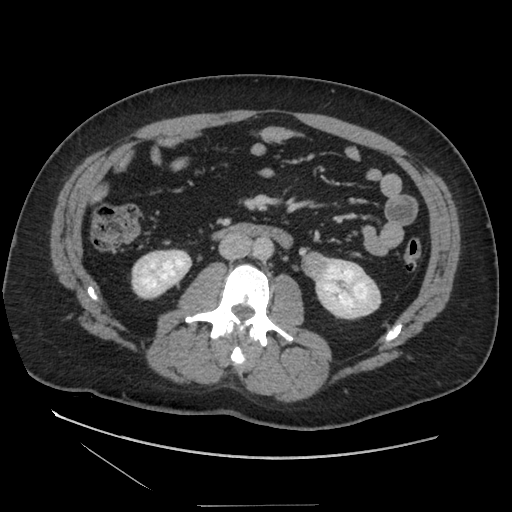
Picture 1: Contrast-enhanced CT, axial slice, soft-tissue window (W 400, L 40).
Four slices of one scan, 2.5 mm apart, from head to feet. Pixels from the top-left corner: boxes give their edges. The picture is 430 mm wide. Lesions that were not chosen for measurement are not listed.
The picture shows a left renal mass, 23 × 21 mm, averaging 75 HU; box (left=301, top=253, right=326, bottom=279).
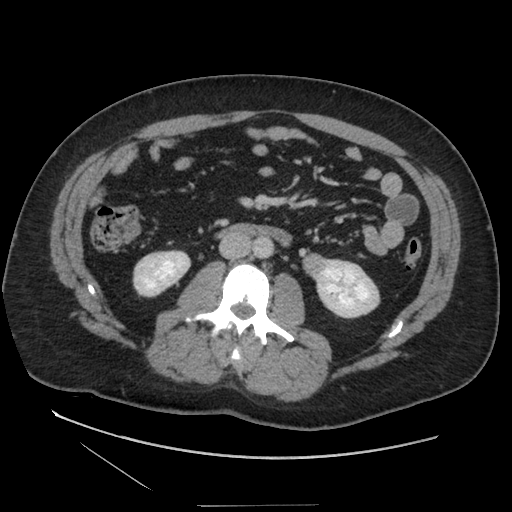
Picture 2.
A left renal mass is seen (20 mm in long axis, mean 75 HU); box (left=303, top=253, right=325, bottom=276).
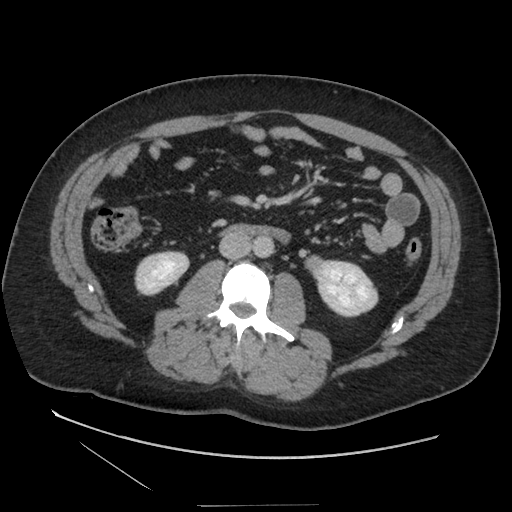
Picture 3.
Left renal mass: 15 × 13 mm, about 70 HU; box (left=305, top=256, right=322, bottom=272).
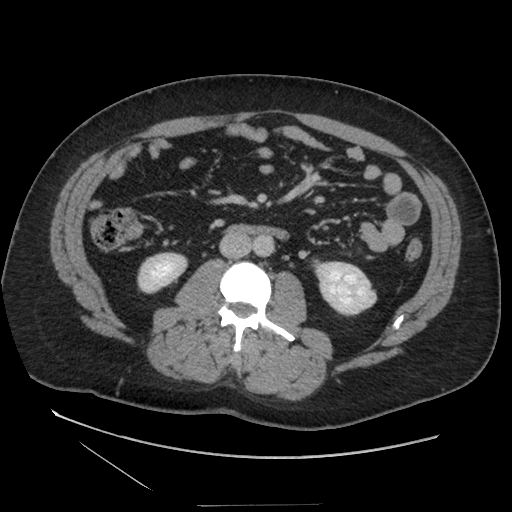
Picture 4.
The picture shows the outer part of the left renal mass, 7 mm in long axis; box (left=313, top=260, right=320, bottom=267).
Pathology of the left renal mass: clear cell RCC.